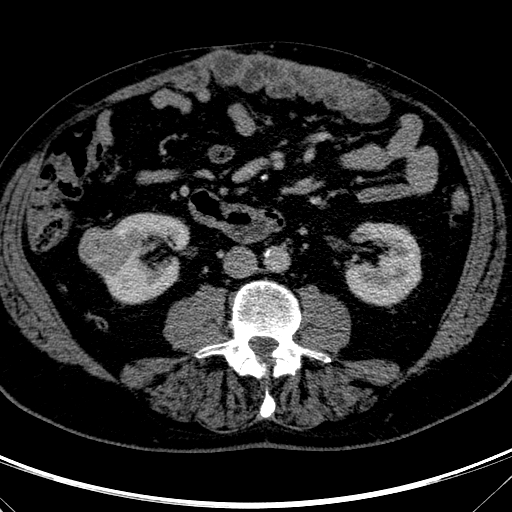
Picture 1: Venous-phase CT, axial slice, soft-tissue window (W 300, L 70), mean of 3 thin slices.
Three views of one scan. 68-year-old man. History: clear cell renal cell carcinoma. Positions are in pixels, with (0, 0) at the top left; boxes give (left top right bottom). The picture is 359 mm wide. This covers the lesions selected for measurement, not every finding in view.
- Mass in the right kidney: 37 × 32 mm, about 70 HU; box (78 228 129 275)
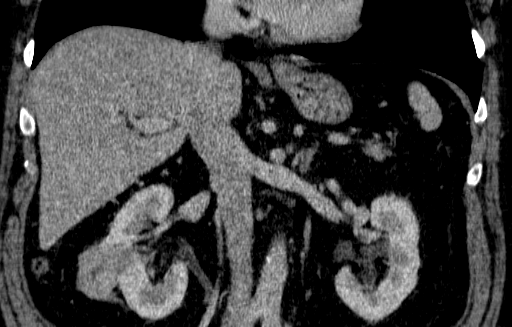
Picture 2: Contrast-enhanced CT (venous phase), coronal reformat, soft-tissue window (W 300, L 70).
| Finding | Details | Position |
|---|---|---|
| Mass in the right kidney | 42 × 33 mm, averaging 70 HU | box (76 246 129 300) |
| Left adrenal lesion | 10 mm in long axis | box (295 151 309 158) |
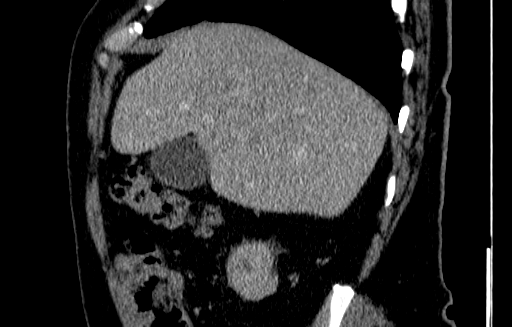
Picture 3: Sagittal reformat of a contrast-enhanced CT (venous phase), soft-tissue window (W 300, L 70).
- Mass in the right kidney: 41 mm in long axis, about 70 HU; box (227 246 277 300)
Over the whole scan the mass in the right kidney measures 37 × 32 × 39 mm (long axis, short axis, height), about 25 mL.